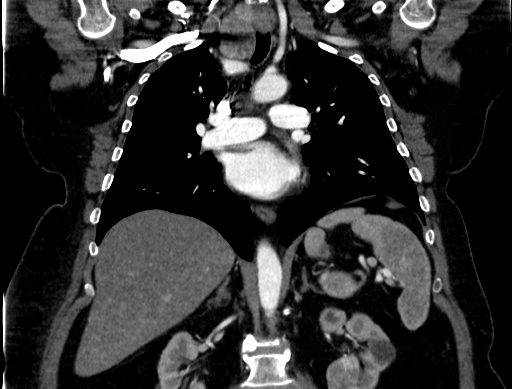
Coronal reformat of an arterial-phase CT, soft-tissue window.
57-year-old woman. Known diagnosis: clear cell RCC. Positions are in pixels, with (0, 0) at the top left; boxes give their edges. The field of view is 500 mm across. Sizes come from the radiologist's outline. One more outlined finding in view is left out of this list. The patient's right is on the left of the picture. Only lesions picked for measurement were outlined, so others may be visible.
[{"finding": "mass in the thyroid", "details": "55 mm in long axis", "box": "(left=220, top=4, right=254, bottom=58)"}]